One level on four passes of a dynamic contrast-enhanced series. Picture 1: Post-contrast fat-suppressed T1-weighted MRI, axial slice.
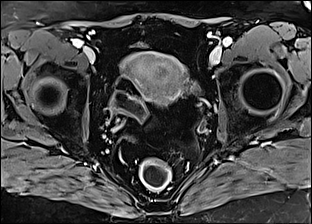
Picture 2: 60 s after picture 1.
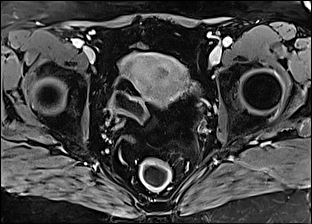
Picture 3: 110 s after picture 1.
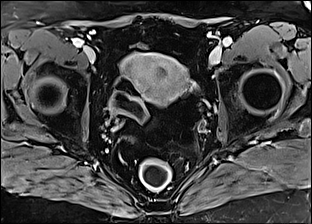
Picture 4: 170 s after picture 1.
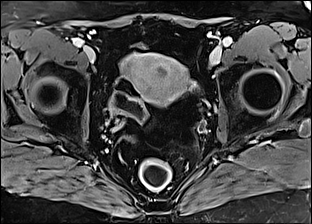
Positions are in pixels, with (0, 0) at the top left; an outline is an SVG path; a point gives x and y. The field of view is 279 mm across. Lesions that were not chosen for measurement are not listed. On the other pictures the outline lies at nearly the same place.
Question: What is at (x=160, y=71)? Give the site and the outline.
Answer: Uterus (wall and tumor together), 6.7 × 4.5 cm; outline M134 52L168 56L187 67L188 88L167 107L157 106L143 100L130 80L121 76L118 62Z.
Tissue diagnosis of the tumor in the uterus: endometrial carcinoma, endometrioid type.